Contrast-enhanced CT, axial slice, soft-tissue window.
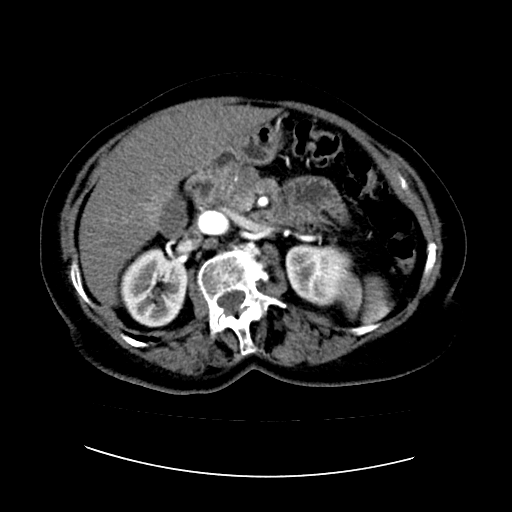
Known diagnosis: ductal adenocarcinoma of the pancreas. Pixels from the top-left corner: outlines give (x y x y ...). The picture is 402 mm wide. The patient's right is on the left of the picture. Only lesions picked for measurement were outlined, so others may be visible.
The picture shows a mass in the head of the pancreas, 37 mm in long axis; outline (237 161 251 166 259 176 259 180 252 191 234 196 222 192 215 186 213 174 227 163).